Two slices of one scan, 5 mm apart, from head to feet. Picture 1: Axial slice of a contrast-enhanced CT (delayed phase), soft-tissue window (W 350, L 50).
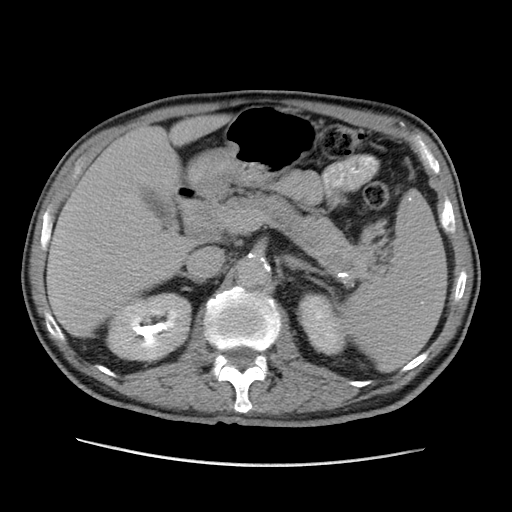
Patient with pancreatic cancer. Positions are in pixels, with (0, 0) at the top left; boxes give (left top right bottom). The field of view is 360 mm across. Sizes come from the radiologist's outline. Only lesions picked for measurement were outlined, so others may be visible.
- Pancreatic mass: 35 mm in long axis; box (324 245 369 281)
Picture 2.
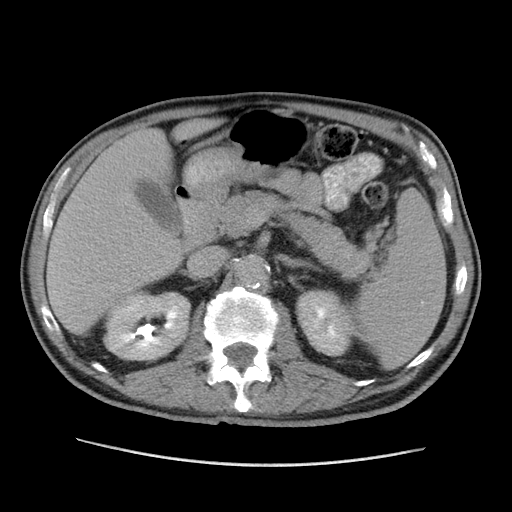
- Pancreatic mass: 31 mm in long axis; box (327 241 369 279)